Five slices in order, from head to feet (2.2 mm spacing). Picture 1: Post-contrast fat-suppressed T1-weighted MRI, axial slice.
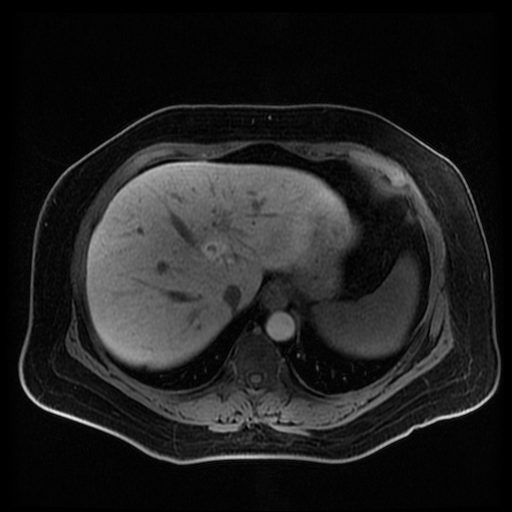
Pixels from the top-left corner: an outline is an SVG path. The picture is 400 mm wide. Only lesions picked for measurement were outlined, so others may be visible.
- Mass in the liver: 2.7 × 2.2 cm; outline M210 234H218L226 240L232 253L231 259L227 263L225 264H215L210 263L205 258L202 252V242L206 236Z
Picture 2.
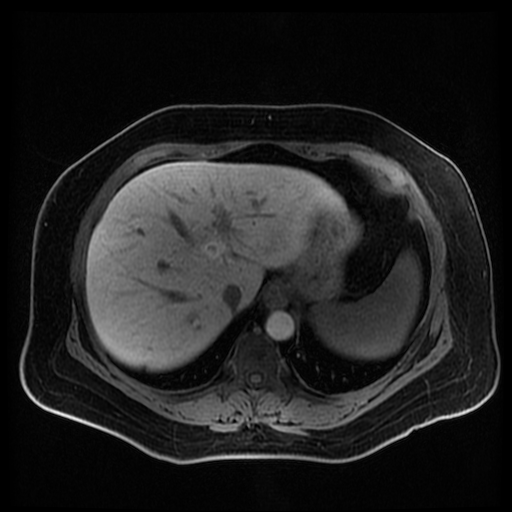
- Mass in the liver: 2.5 cm in long axis; outline M216 235L227 241L230 249V255L228 261L220 264H213L204 259L201 248L202 242L206 237Z
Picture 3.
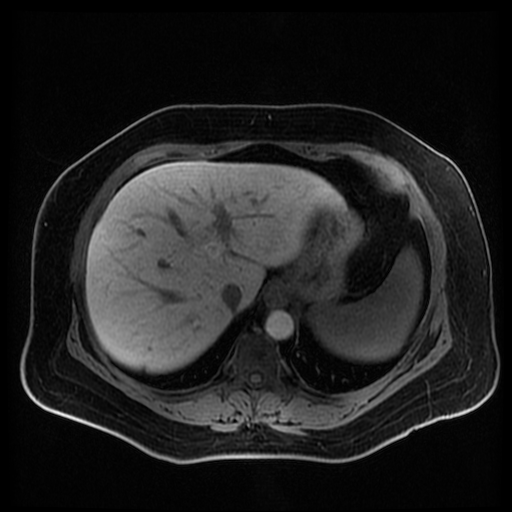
- Mass in the liver: 2.1 × 1.9 cm; outline M218 238L223 241L227 252L224 260L212 261L204 257L202 246L206 239Z
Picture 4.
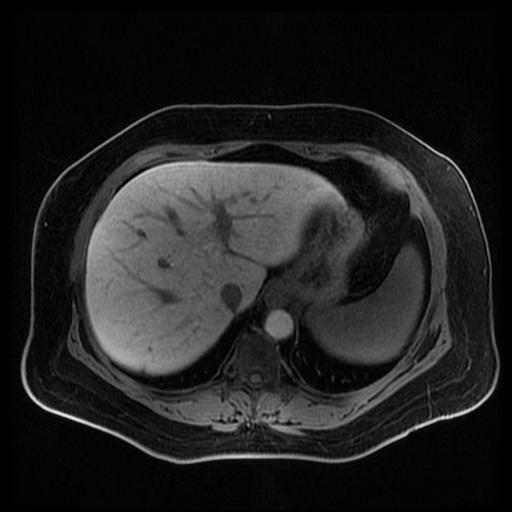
- Outer part of the mass in the liver: 1.8 cm in long axis; outline M212 240L221 244L223 248V257L212 259L205 255L204 245L208 241Z
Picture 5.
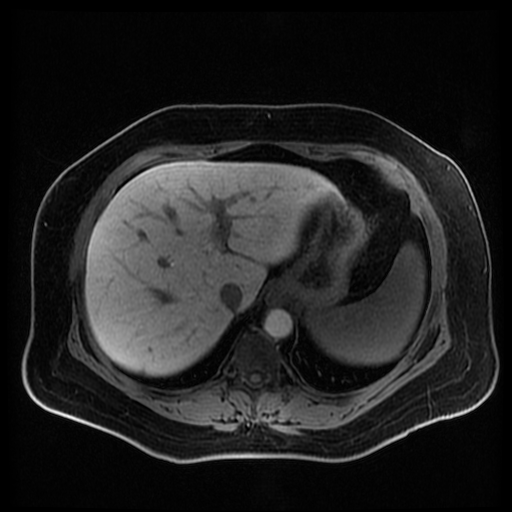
- Outer part of the mass in the liver: 1.4 cm in long axis; outline M207 244L215 245L219 251V256H209L206 251Z